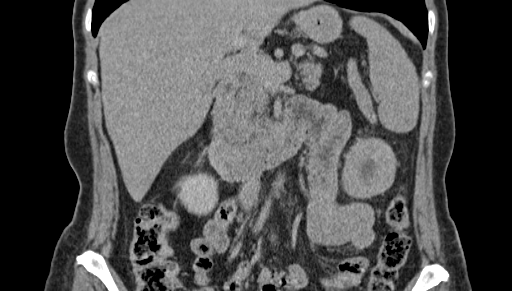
Delayed-phase CT, coronal reformat, soft-tissue window (W 400, L 40).
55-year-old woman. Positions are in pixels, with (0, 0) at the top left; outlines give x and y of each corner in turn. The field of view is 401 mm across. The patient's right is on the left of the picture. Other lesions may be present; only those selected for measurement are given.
Measured lesion: Tumor in the left kidney: 5.1 × 4.2 cm, averaging 65 HU; <outline>381 138 394 157 395 176 381 192 363 198 355 197 346 188 341 175 345 157 359 140</outline>.
Pathology of the tumor in the left kidney: clear cell renal cell carcinoma.